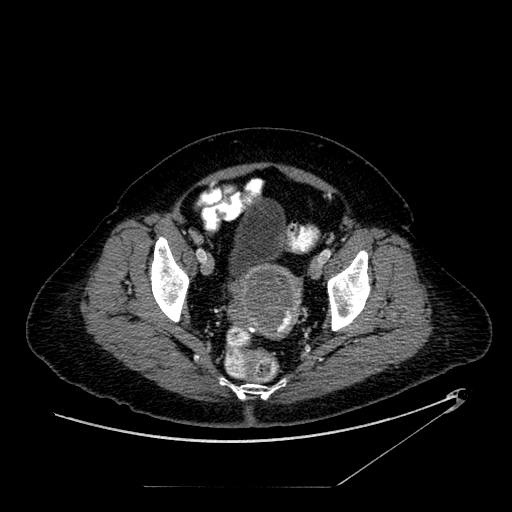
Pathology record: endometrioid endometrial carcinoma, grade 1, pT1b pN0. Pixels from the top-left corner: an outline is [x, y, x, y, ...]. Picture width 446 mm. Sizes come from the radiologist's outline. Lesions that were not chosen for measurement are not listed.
The uterus with the tumor inside it is seen (71 mm in long axis, about 80 HU); outline [259, 264, 271, 264, 284, 268, 298, 277, 302, 285, 301, 302, 296, 319, 288, 335, 280, 340, 271, 340, 234, 324, 227, 312, 233, 301, 228, 284].
Axial slice of a contrast-enhanced CT, soft-tissue window (W 400, L 90).